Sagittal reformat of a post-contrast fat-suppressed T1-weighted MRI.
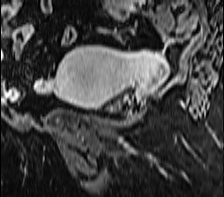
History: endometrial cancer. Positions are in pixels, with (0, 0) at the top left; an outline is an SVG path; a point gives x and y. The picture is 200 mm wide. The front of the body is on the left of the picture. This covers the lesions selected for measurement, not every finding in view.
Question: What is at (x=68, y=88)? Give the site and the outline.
Answer: Tumor-bearing uterus, 105 mm in long axis; outline M82 45H105L120 51H145L158 54L166 59L169 67V75L163 84L149 95H138L136 85L130 84L97 109H86L65 102L57 97L54 91L56 72L66 52Z.